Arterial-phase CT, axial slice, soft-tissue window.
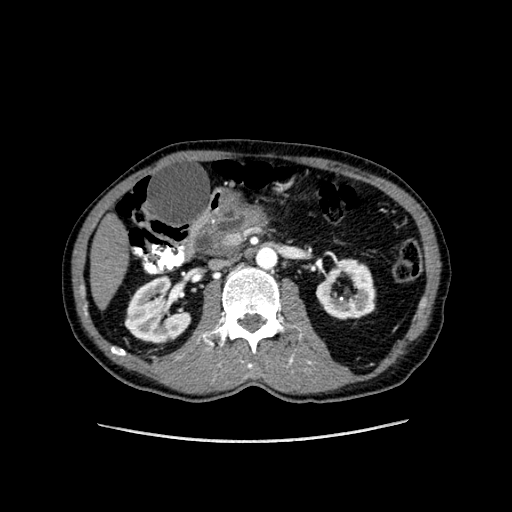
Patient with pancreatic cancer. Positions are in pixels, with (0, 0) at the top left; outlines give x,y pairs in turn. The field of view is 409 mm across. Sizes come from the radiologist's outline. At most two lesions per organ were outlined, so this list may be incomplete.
Edge of the pancreatic mass: 29 mm in long axis; outline (216,245,225,245,232,248,236,248,241,245,244,246,235,256,231,257,224,255,211,255,209,254,211,249). The picture shows a tumor in the pancreas, 27 mm in long axis; outline (232,188,240,192,247,202,247,208,242,213,220,216,216,214,220,199,224,191).